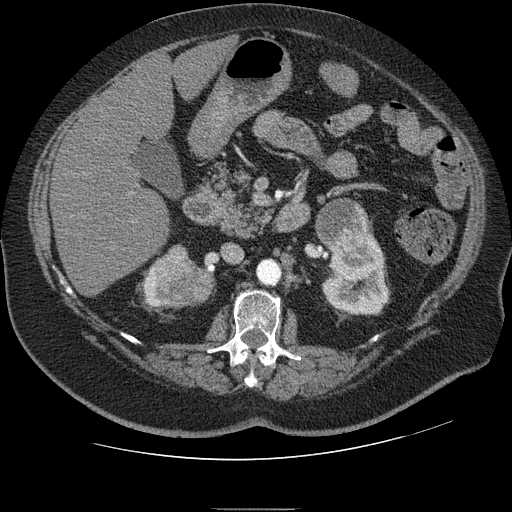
Picture 1: Contrast-enhanced CT, axial slice, soft-tissue window (W 400, L 40).
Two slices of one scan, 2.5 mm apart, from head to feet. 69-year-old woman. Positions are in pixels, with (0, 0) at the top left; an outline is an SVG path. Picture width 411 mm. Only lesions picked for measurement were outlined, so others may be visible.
[{"finding": "tumor in the right kidney", "details": "53 × 46 mm", "outline": "M171 246H183L190 260L212 277L213 285L208 297L197 306L168 305L157 294L156 268Z"}]
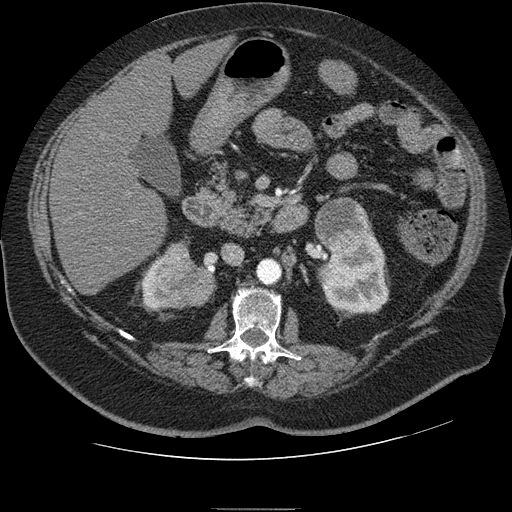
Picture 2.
[{"finding": "tumor in the right kidney", "details": "55 mm in long axis", "outline": "M173 245L184 246L192 261L209 272L214 280L212 295L203 306L179 309L163 303L155 287L156 272L165 252Z"}]
The tumor in the right kidney proved to be clear cell RCC.